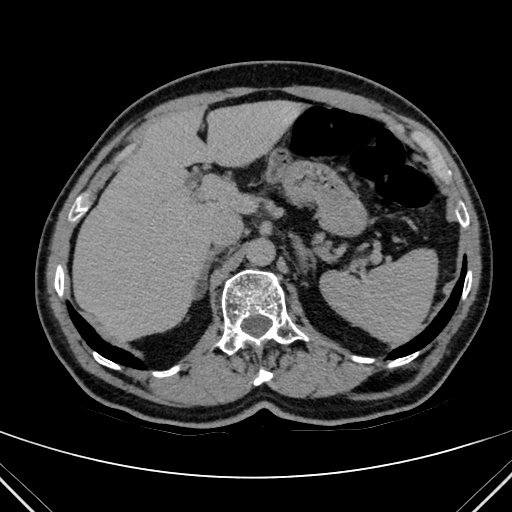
Axial slice of a delayed-phase CT, soft-tissue window (W 350, L 50).
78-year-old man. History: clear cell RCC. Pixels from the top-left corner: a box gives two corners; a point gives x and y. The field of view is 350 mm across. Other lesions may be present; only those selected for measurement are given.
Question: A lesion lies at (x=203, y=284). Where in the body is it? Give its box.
Answer: Right adrenal lesion, 16 × 9 mm, averaging 5 HU; box x1=194 y1=278 x2=207 y2=300.